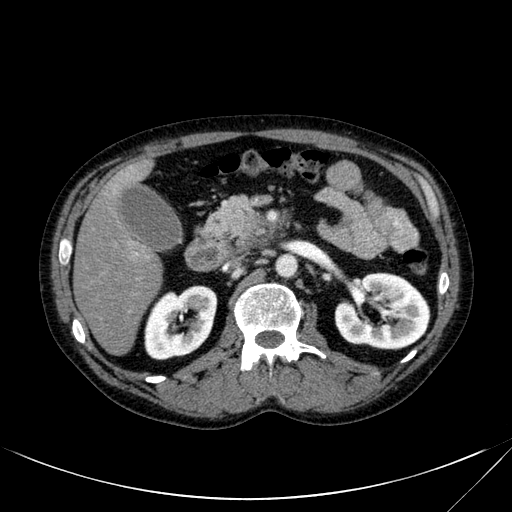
Picture 1: Axial slice of a contrast-enhanced CT, soft-tissue window (W 350, L 50).
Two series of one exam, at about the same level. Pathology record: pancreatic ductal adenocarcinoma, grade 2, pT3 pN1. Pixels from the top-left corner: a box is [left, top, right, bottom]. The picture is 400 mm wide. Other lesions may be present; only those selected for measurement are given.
Measured lesion:
- Mass in the head of the pancreas: 27 mm in long axis, averaging 45 HU; box [244, 215, 273, 247]
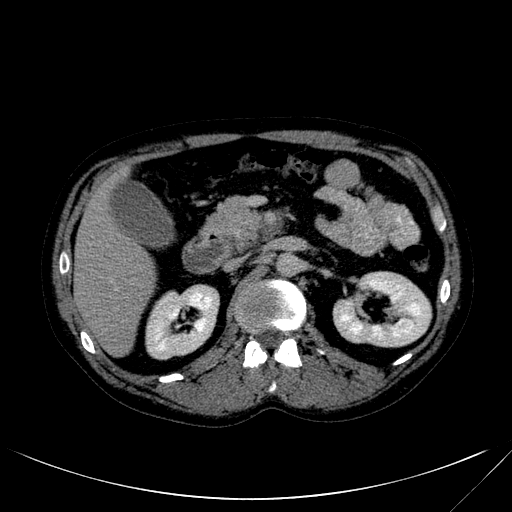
Picture 2: Contrast-enhanced CT, axial slice, soft-tissue window (W 300, L 70).
- Mass in the head of the pancreas: 21 × 14 mm, averaging 25 HU; box [254, 223, 278, 241]
The mass in the head of the pancreas measures 45 HU on picture 1 and 25 HU on picture 2.